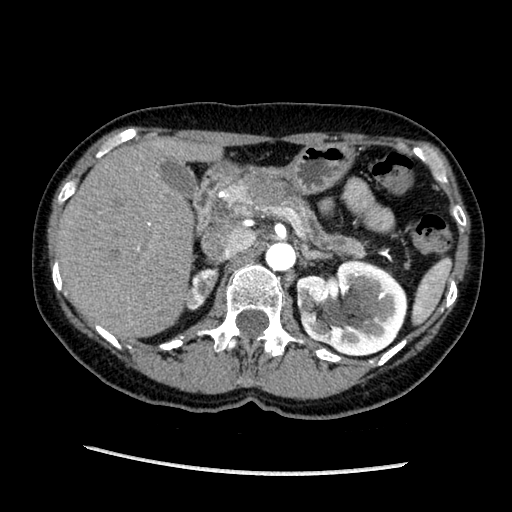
Picture 1: Axial slice of an arterial-phase CT, soft-tissue window (W 350, L 50).
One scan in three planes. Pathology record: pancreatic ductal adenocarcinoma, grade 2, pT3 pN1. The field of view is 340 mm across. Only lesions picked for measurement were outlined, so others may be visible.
- Tumor in the body of the pancreas: 3.4 × 2.2 cm, averaging 60 HU
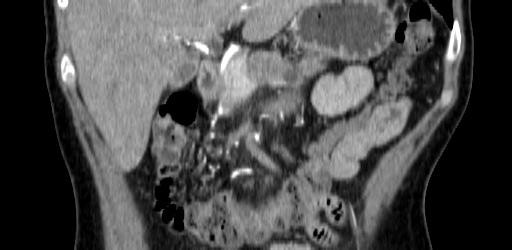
Picture 2: Coronal reformat of a contrast-enhanced CT (arterial phase), soft-tissue window (W 350, L 50).
- Tumor in the body of the pancreas: 3.3 × 2.0 cm, mean 70 HU
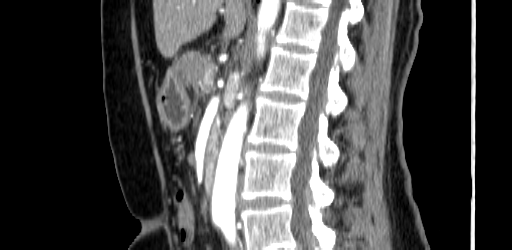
Picture 3: Sagittal reformat of a contrast-enhanced CT (arterial phase), soft-tissue window (W 350, L 50).
- Tumor in the body of the pancreas: 2.7 × 2.1 cm, mean 65 HU
Over the whole scan the tumor in the body of the pancreas measures 3.4 × 2.2 cm across and 2.0 cm from top to bottom, about 7.8 mL.